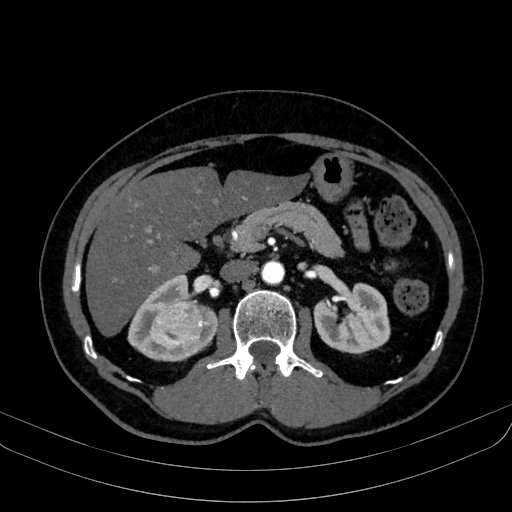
Arterial-phase CT, axial slice, soft-tissue window (W 400, L 90).
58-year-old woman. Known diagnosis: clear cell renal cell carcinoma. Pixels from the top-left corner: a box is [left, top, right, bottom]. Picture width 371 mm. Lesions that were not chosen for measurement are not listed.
Selected for measurement: A mass in the right kidney is seen (32 mm in long axis, averaging 145 HU); box [161, 301, 203, 335].